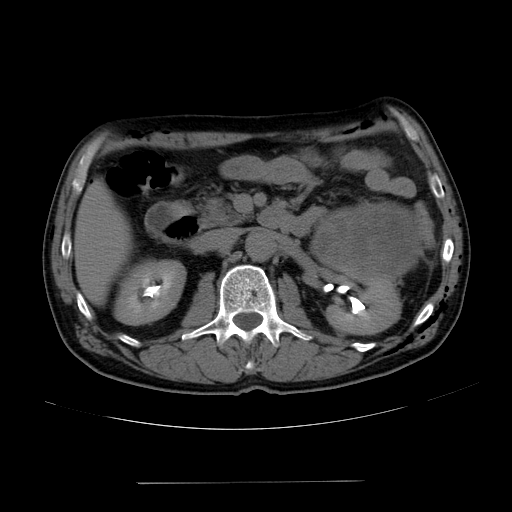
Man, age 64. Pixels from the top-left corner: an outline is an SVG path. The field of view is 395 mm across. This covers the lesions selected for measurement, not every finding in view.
A mass in the left kidney is seen (88 × 62 mm); outline M378 201L397 202L410 208L417 218L423 238V249L419 260L410 270L391 279L375 282L361 281L325 265L312 255L310 249L317 224L326 215L346 206Z.
Axial slice of a contrast-enhanced CT, soft-tissue window (W 400, L 90).